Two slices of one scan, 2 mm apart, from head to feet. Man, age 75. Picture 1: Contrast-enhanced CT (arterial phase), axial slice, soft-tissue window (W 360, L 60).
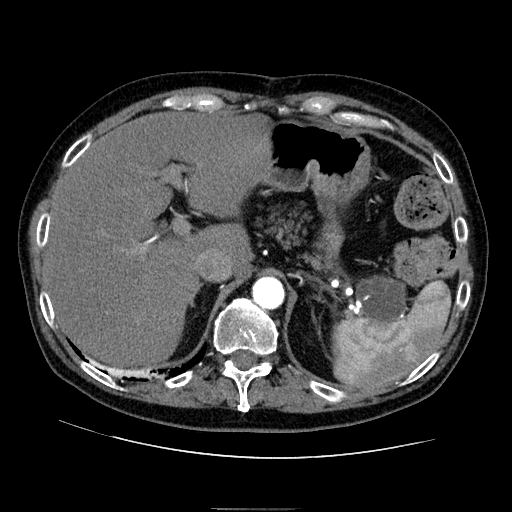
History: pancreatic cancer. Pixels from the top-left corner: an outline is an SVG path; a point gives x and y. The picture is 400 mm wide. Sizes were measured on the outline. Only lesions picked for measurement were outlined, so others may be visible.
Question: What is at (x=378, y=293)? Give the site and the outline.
Answer: Tumor in the pancreas, 43 mm in long axis, about 15 HU; outline M382 275L403 282L406 290L405 311L402 316L395 320L383 322L364 316L356 291L362 279Z.
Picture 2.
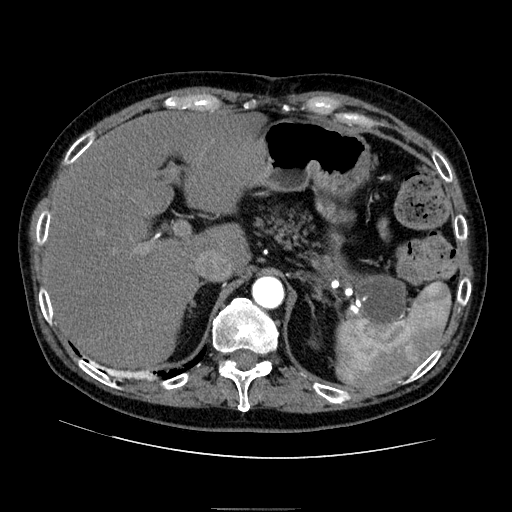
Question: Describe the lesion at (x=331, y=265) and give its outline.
Answer: Tumor in the pancreas, 83 × 41 mm, averaging 20 HU; outline M340 254L355 274H385L403 280L406 288L405 310L400 319L389 323L369 321L360 309L358 297L351 288L344 287L338 278L330 280L320 277L313 267L314 256Z.